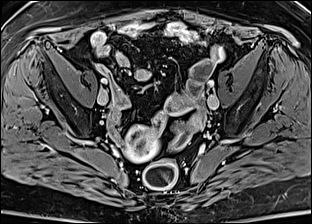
Picture 1: Axial slice of a post-contrast fat-suppressed T1-weighted MRI.
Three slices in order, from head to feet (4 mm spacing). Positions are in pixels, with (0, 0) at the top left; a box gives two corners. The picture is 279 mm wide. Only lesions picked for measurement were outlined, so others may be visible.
The picture shows the uterus, 35 mm in long axis; box x1=124 y1=124 x2=159 y2=162.
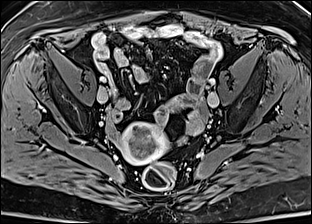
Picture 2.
Tumor-bearing uterus: 43 × 39 mm; box x1=121 y1=122 x2=167 y2=165.
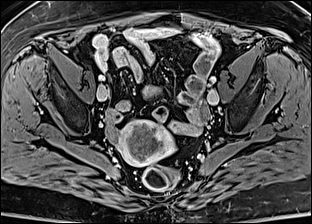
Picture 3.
Tumor-bearing uterus: 52 × 43 mm; box x1=119 y1=120 x2=175 y2=166.
Pathology of the tumor in the uterus: endometrioid endometrial carcinoma.